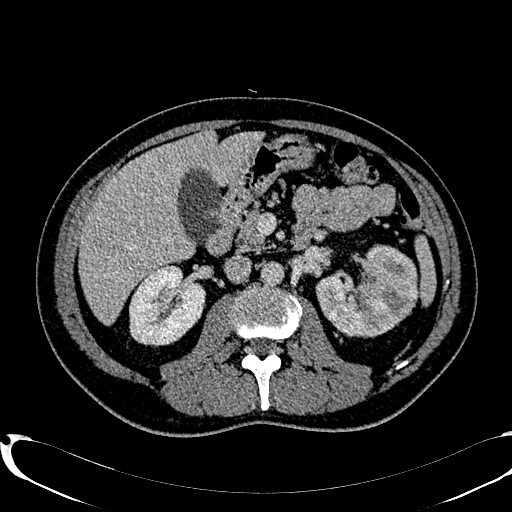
Picture 1: Venous-phase CT, axial slice, soft-tissue window.
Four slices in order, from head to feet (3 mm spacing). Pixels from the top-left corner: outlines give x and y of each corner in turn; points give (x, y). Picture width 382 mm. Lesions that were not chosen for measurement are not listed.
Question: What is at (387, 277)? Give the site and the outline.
Answer: Edge of the outlined region in the left kidney, 36 × 28 mm; <outline>371 257 379 258 385 266 407 278 406 286 397 289 384 290 371 298 363 297 362 292 363 286 375 278 367 268 367 259</outline>.
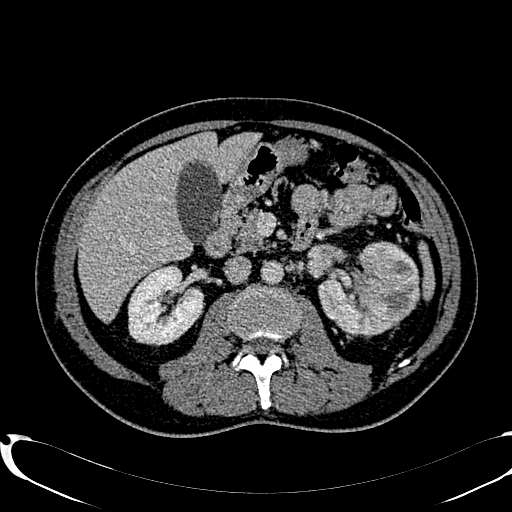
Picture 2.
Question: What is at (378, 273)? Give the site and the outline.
Answer: Edge of the outlined region in the left kidney, 45 × 40 mm; <outline>362 252 372 252 393 259 399 271 409 278 410 284 409 288 384 295 370 304 361 303 359 298 358 279 360 273 366 270 358 261 358 254</outline>.
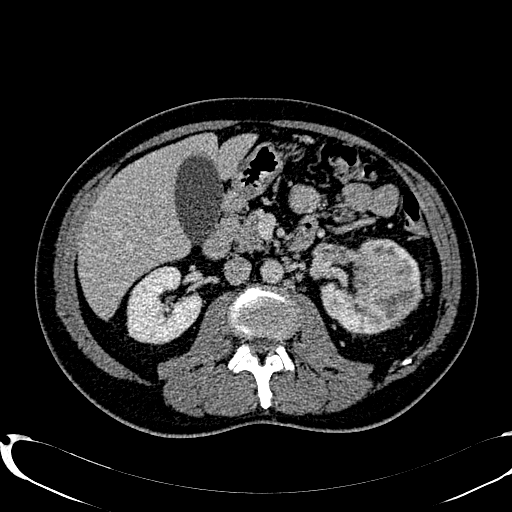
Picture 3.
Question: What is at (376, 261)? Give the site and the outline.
Answer: Outer part of the outlined region in the left kidney, 50 mm in long axis; <outline>366 249 399 254 406 265 406 270 413 279 413 288 392 295 373 307 362 306 355 285 355 275 360 269 354 259 355 253</outline>.
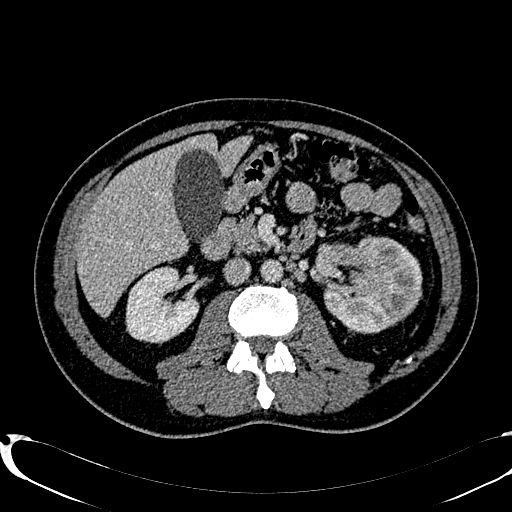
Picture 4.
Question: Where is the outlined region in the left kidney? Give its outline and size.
Answer: <outline>372 241 387 242 402 249 412 261 418 276 415 292 410 295 389 295 378 310 368 309 359 299 356 283 361 271 354 266 351 258 359 245</outline>, 56 mm in long axis.